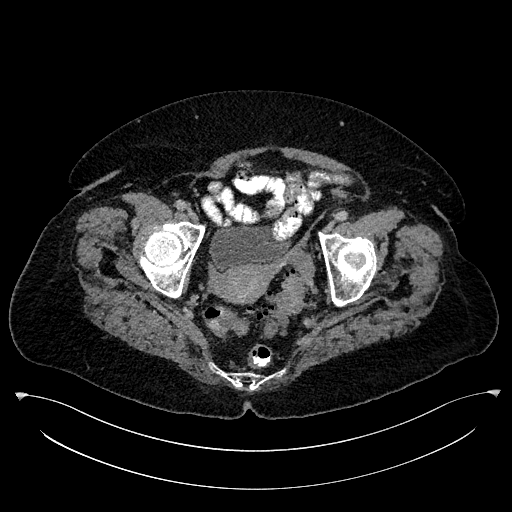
Picture 1: Venous-phase CT, axial slice, soft-tissue window.
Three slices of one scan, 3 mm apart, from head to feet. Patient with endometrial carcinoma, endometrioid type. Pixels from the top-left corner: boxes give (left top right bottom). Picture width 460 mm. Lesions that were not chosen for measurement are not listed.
- Uterine tumor: 16 × 9 mm; box (237 277 254 287)
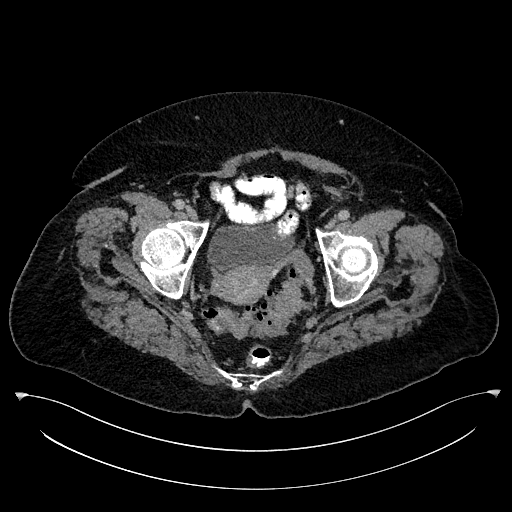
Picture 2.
- Uterine tumor: 20 × 10 mm; box (235 276 255 289)
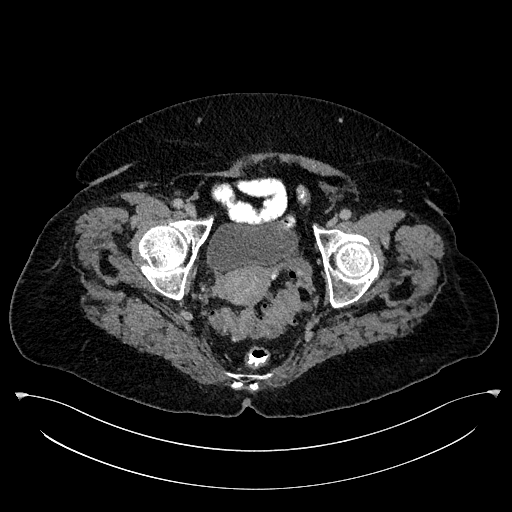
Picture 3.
- Uterine tumor: 18 × 11 mm; box (235 278 254 290)